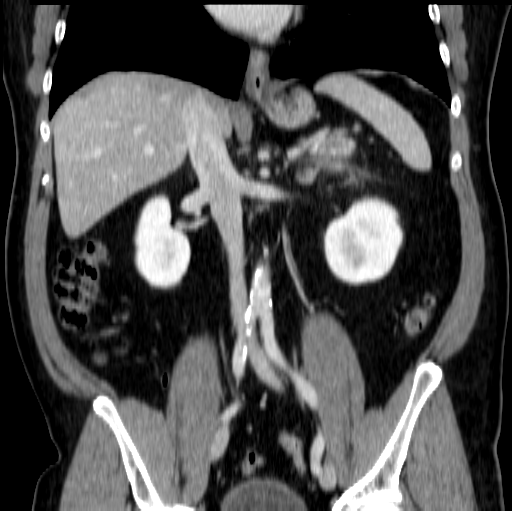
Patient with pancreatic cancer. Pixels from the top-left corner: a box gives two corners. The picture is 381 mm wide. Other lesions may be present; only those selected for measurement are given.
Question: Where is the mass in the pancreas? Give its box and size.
Answer: Box x1=318 y1=134 x2=354 y2=170, 31 mm in long axis.
Coronal reformat of a CT, soft-tissue window.